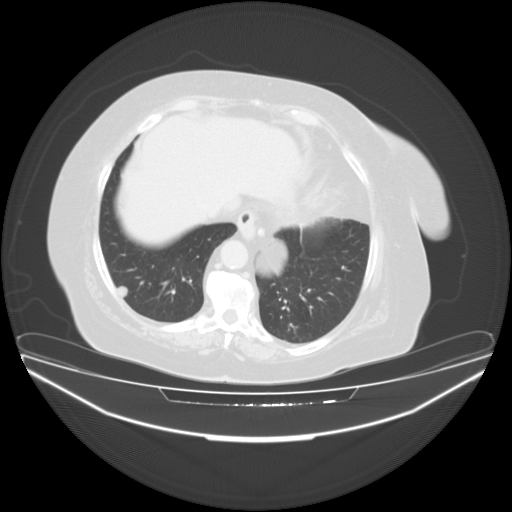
Picture 1: Axial slice of a CT through the chest, lung window (W 1500, L −600).
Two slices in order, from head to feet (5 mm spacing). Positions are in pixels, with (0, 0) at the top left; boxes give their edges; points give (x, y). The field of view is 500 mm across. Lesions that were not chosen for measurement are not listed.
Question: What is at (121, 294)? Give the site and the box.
Answer: Right lung metastasis, 1.2 × 1.1 cm; box (left=117, top=286, right=127, bottom=296).
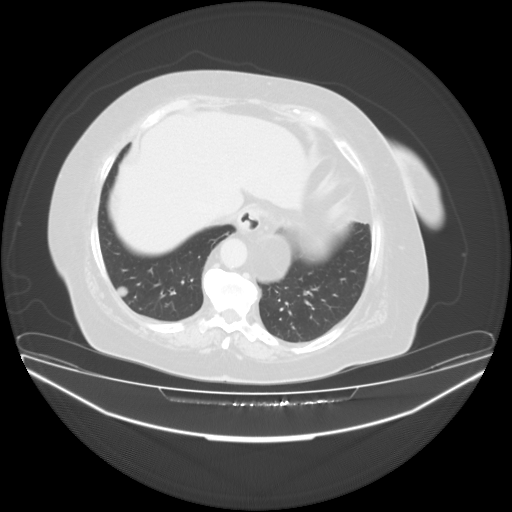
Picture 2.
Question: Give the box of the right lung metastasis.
Answer: Box (left=117, top=286, right=127, bottom=296), 1.1 cm in long axis.